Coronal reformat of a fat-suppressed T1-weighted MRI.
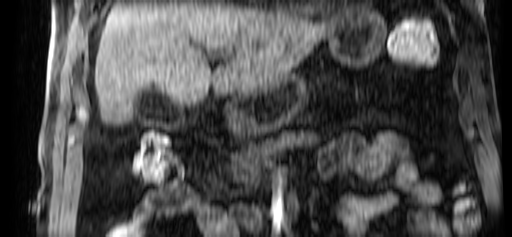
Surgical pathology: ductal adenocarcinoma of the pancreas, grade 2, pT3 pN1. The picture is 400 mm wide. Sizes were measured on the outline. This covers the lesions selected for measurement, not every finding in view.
FINDINGS: A mass in the head of the pancreas is seen (3.7 × 2.9 cm).